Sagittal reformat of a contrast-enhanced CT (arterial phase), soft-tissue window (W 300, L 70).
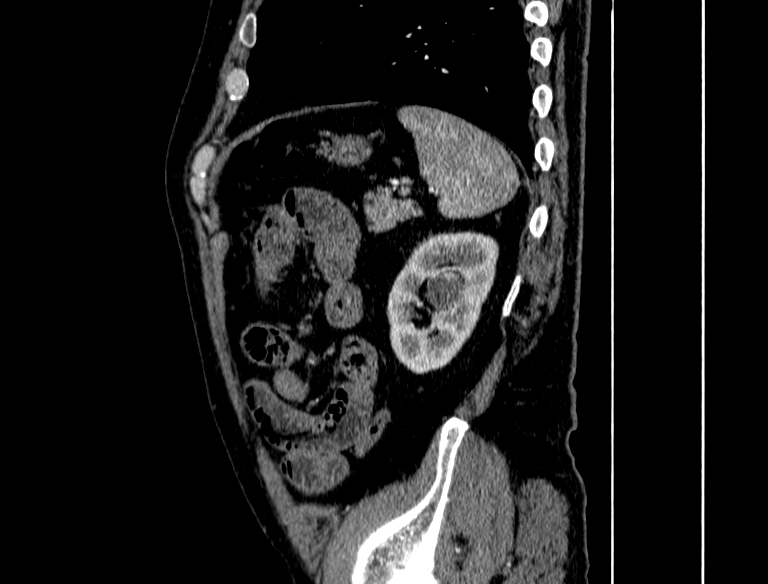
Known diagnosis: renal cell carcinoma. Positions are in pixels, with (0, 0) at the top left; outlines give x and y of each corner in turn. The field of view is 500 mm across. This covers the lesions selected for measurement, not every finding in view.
- Left renal mass: 28 mm in long axis; <outline>443 272 451 272 459 277 461 286 467 297 453 311 440 313 435 311 426 296 427 281</outline>